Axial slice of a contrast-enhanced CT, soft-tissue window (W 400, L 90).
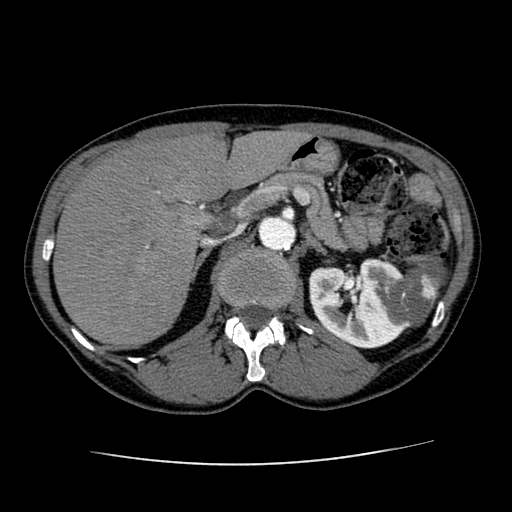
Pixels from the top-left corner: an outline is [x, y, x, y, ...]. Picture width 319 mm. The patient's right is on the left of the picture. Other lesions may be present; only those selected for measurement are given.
- Tumor in the left kidney: 4.7 cm in long axis; outline [433, 261, 441, 264, 446, 271, 446, 279, 424, 320, 413, 326, 394, 323, 387, 308, 389, 287, 416, 263]
Tissue diagnosis of the tumor in the left kidney: clear cell renal cell carcinoma.